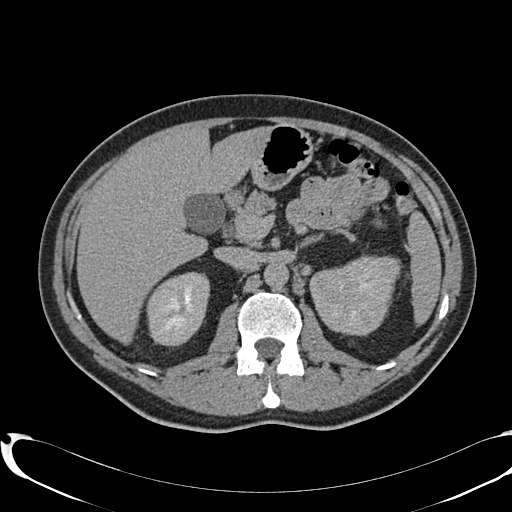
Picture 1: Axial slice of a delayed-phase CT, soft-tissue window (W 400, L 40), mean of 3 thin slices.
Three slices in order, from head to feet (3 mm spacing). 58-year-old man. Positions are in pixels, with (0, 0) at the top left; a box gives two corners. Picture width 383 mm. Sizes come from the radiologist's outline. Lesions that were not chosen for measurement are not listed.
Measured lesion: Edge of the retroperitoneal lymph node: 4 mm in short axis; box x1=296 y1=278 x2=302 y2=283.
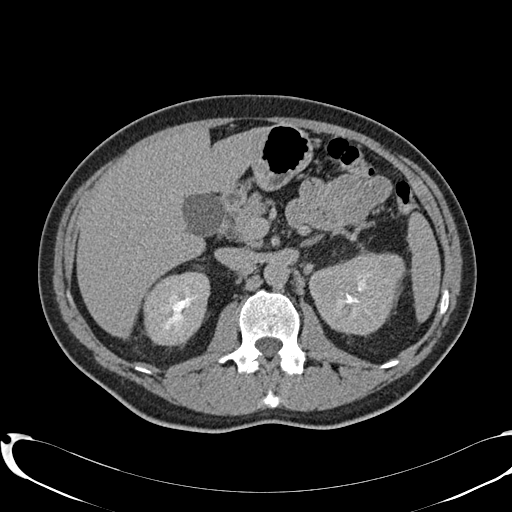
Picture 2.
A retroperitoneal lymph node is seen (8 × 8 mm); box x1=295 y1=277 x2=304 y2=286.
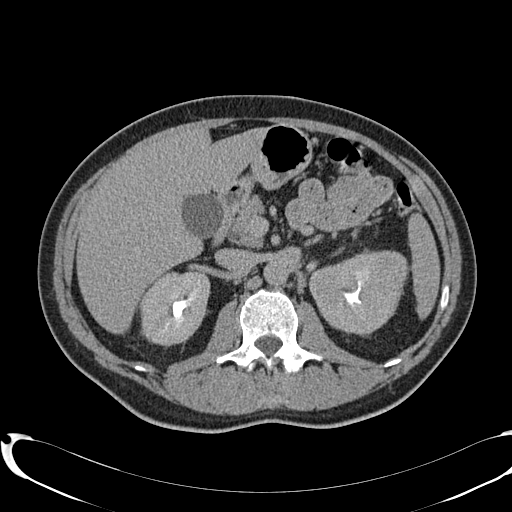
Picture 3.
The picture shows a retroperitoneal lymph node, 9 × 7 mm; box x1=297 y1=276 x2=306 y2=287.